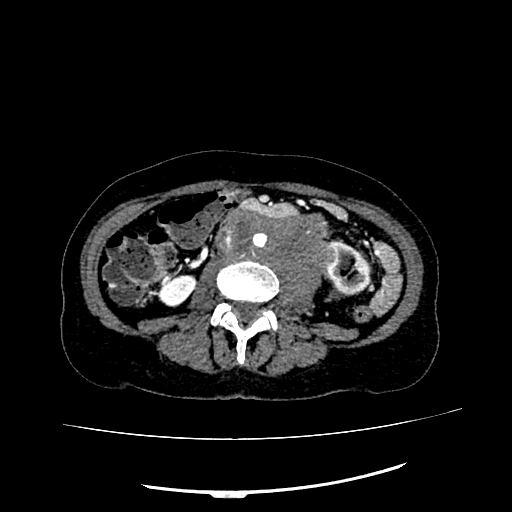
Axial slice of a contrast-enhanced CT, soft-tissue window.
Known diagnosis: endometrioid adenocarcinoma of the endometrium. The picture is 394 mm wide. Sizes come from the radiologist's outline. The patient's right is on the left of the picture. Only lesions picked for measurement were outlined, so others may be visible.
Measured lesion: Mass in the retroperitoneum: 9.0 × 5.8 cm.